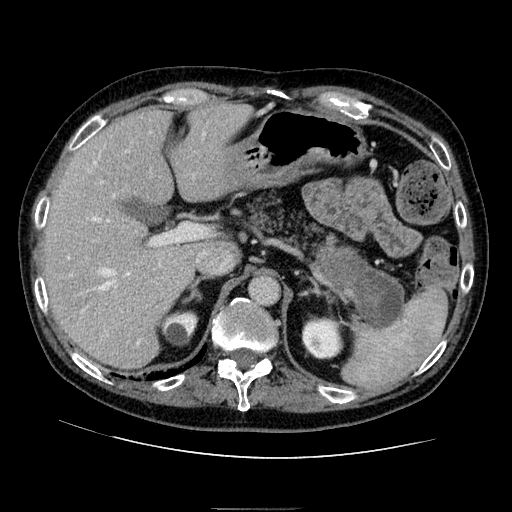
Picture 1: Contrast-enhanced CT (venous phase), axial slice, soft-tissue window.
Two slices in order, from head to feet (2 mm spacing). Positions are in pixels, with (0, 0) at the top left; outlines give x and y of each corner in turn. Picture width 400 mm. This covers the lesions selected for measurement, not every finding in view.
- Mass in the pancreas: 84 × 41 mm; <outline>326 246 350 248 367 265 395 279 403 290 403 310 399 321 379 330 368 327 359 316 352 289 338 289 313 272 311 266 317 250</outline>
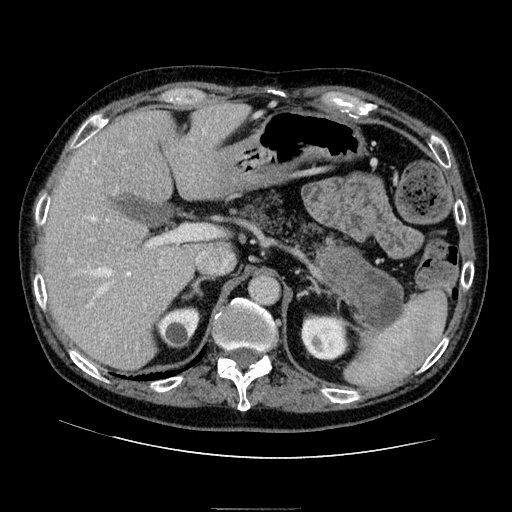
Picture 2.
- Mass in the pancreas: 83 × 39 mm; <outline>327 245 351 246 367 263 399 283 402 295 398 319 384 329 371 330 349 299 316 273 313 263 318 249</outline>